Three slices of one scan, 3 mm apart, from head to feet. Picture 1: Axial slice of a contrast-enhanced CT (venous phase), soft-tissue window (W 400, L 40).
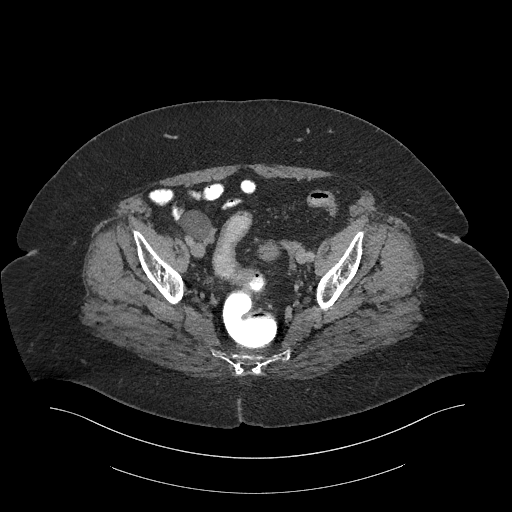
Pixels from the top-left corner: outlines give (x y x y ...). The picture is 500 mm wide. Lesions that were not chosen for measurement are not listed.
Outer part of the uterus: 23 × 18 mm; outline (266 243 273 243 279 245 280 252 276 259 266 261 258 256 257 250 259 245).
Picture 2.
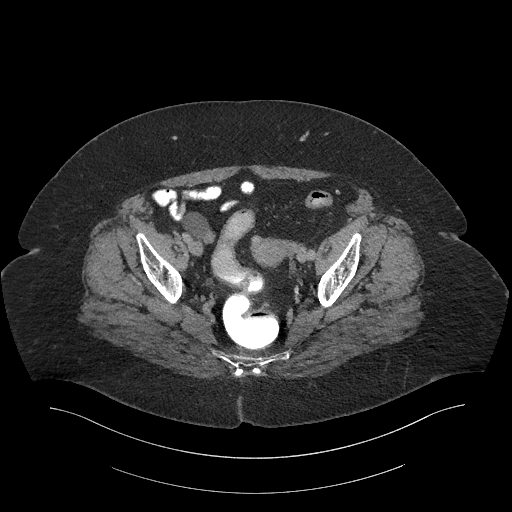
Outer part of the uterus: 36 mm in long axis; outline (261 238 281 240 287 247 287 253 278 264 273 266 263 266 255 261 253 256 252 245 254 241).
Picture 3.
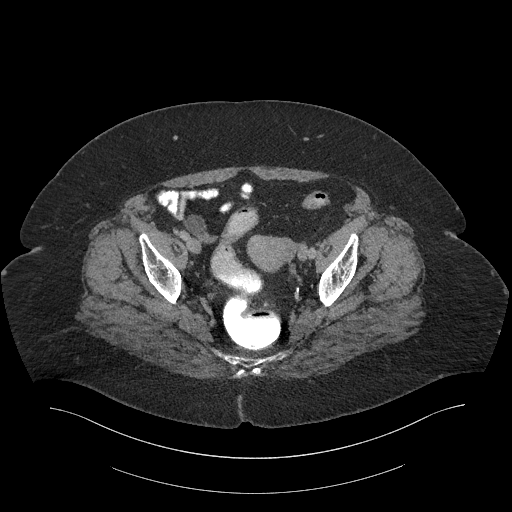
The uterus (wall and tumor together) is seen (49 × 35 mm, about 60 HU); outline (254 235 283 237 293 240 296 249 291 259 278 270 266 272 258 268 250 257 247 242).
The tumor in the uterus proved to be endometrioid adenocarcinoma of the endometrium.